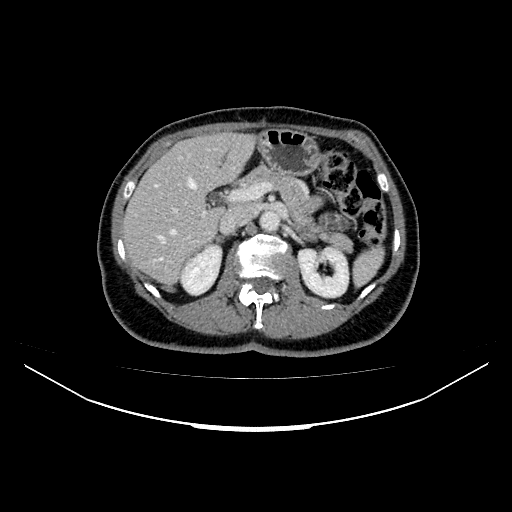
Picture 1: Contrast-enhanced CT (venous phase), axial slice, soft-tissue window (W 350, L 50), mean of 3 thin slices.
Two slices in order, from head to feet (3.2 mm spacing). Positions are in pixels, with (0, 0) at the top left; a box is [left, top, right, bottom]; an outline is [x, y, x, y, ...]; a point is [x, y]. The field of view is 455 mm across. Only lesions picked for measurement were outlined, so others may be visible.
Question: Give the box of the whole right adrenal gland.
Answer: Box [215, 235, 225, 244], 1.0 × 0.9 cm.
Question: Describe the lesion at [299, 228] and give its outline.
Answer: Retroperitoneal lymph node, 0.9 cm in short axis; outline [292, 223, 296, 223, 311, 232, 317, 238, 317, 241, 313, 242, 301, 238, 292, 227].
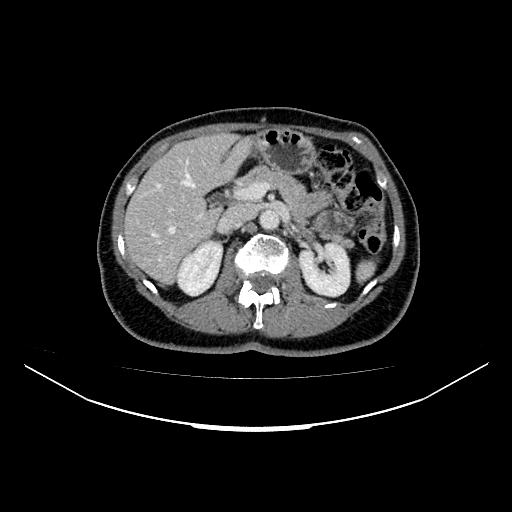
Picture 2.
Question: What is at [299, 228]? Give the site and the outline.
Answer: Edge of the retroperitoneal lymph node, 2.1 × 0.6 cm; outline [296, 226, 313, 233, 316, 237, 310, 238, 302, 235].